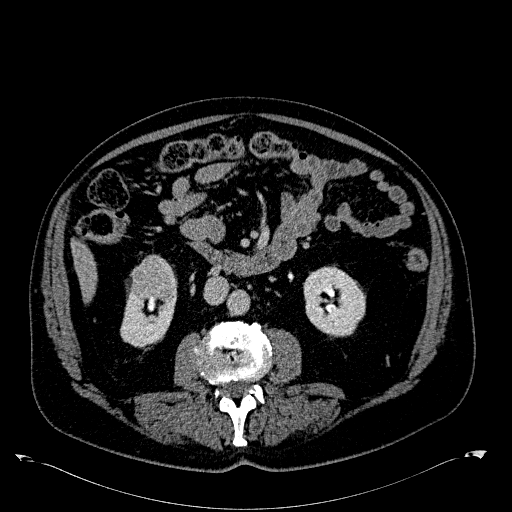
Picture 1: Contrast-enhanced CT (delayed phase), axial slice, soft-tissue window (W 300, L 70).
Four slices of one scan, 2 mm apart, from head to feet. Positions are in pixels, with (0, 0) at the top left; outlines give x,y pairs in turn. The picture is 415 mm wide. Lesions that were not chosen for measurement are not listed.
- Right renal mass: 4.0 cm in long axis; outline (149,255,157,255,165,259,174,276,176,292,167,299,138,297,132,293,133,270)
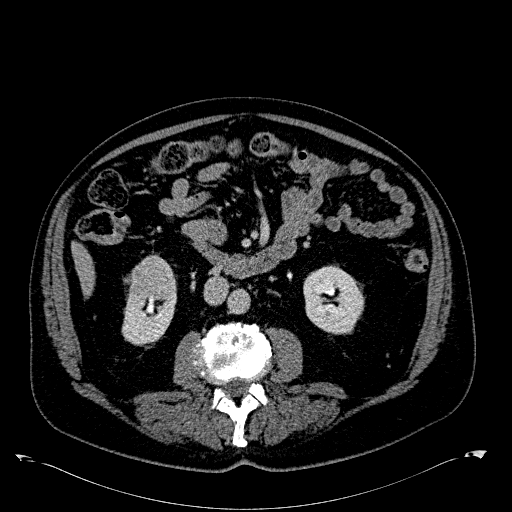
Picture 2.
- Right renal mass: 4.5 cm in long axis; outline (157,255,169,264,173,272,176,294,170,300,150,297,135,300,130,296,129,285,124,283,124,277,142,258)
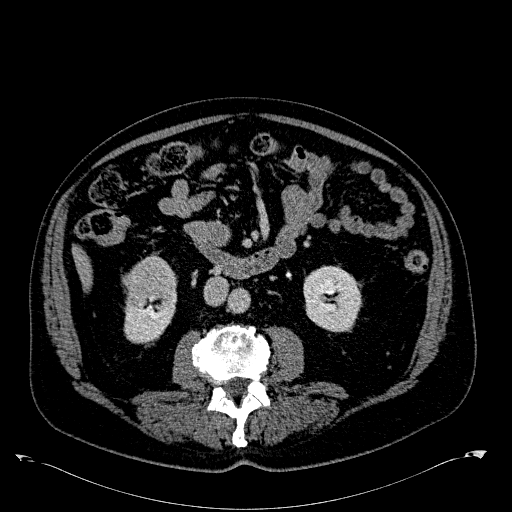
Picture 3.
- Right renal mass: 4.7 × 4.5 cm; outline (151,255,162,257,169,264,175,274,176,297,175,302,167,306,163,305,158,299,147,299,144,304,136,306,129,305,126,301,128,290,122,282,124,275,142,258)
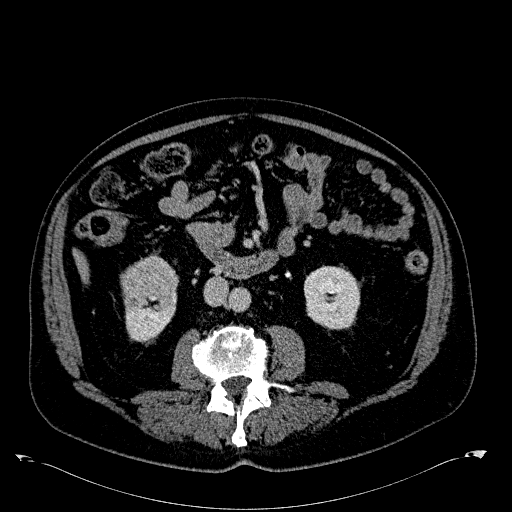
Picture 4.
- Right renal mass: 5.2 × 4.8 cm; outline (157,256,171,265,177,276,177,298,174,308,169,310,156,310,154,307,156,300,138,308,127,306,119,280,120,274,142,258)
Pathology of the right renal mass: renal cell carcinoma of the clear cell type.